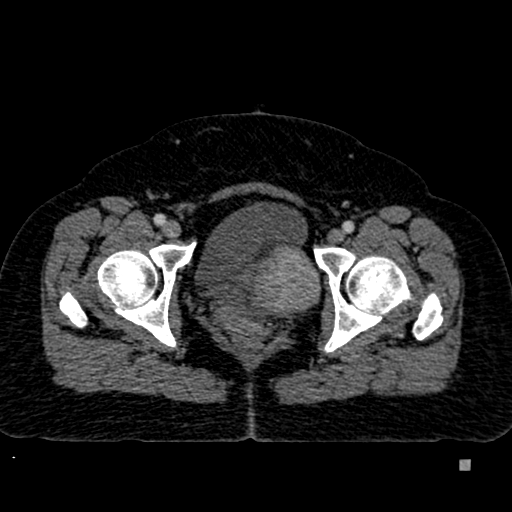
Picture 1: Contrast-enhanced CT (venous phase), axial slice, soft-tissue window.
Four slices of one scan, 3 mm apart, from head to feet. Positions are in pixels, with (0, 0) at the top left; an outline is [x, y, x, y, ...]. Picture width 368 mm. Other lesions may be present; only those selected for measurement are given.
FINDINGS: Outer part of the uterus: 83 mm in long axis; outline [287, 244, 307, 254, 320, 279, 320, 298, 314, 307, 285, 317, 268, 317, 266, 331, 257, 335, 241, 333, 214, 318, 211, 312, 213, 299, 272, 249].
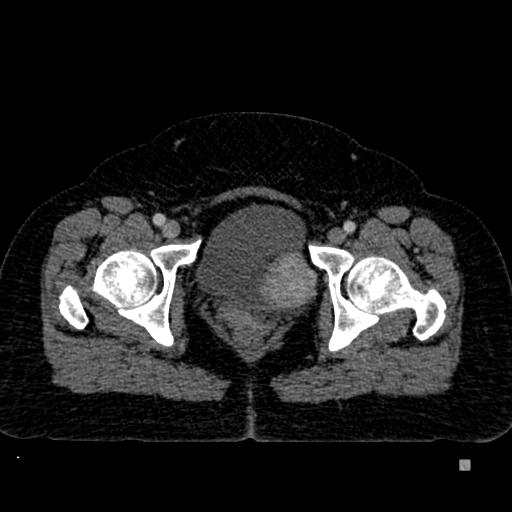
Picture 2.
FINDINGS:
1. The picture shows the edge of the uterus (part 1 of 2), 42 mm in long axis; outline [239, 301, 249, 306, 254, 316, 270, 322, 272, 330, 268, 334, 263, 334, 251, 329, 233, 328, 220, 319, 218, 309, 225, 303].
2. Edge of the uterus (part 2 of 2): 46 × 41 mm; outline [292, 251, 300, 253, 306, 258, 314, 273, 316, 286, 314, 296, 307, 304, 295, 309, 278, 311, 270, 309, 256, 295, 257, 279, 281, 255].
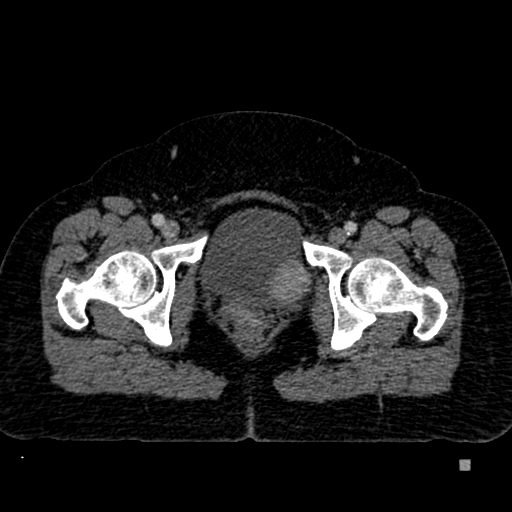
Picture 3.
FINDINGS:
1. The picture shows the edge of the uterus (part 1 of 2), 34 × 14 mm; outline [230, 302, 244, 303, 264, 317, 267, 323, 263, 327, 244, 323, 225, 314, 224, 306].
2. The edge of the uterus (part 2 of 2) is seen (38 × 33 mm); outline [288, 257, 296, 257, 302, 261, 310, 274, 311, 286, 308, 294, 303, 300, 295, 304, 279, 305, 271, 303, 264, 293, 265, 277, 276, 263].
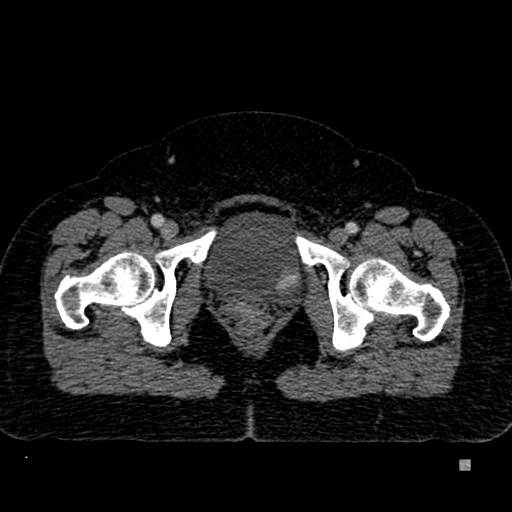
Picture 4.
FINDINGS: Outer part of the uterus: 26 × 19 mm; outline [294, 266, 298, 270, 302, 280, 302, 286, 300, 292, 295, 296, 289, 298, 281, 298, 274, 296, 272, 290, 274, 282, 287, 267].